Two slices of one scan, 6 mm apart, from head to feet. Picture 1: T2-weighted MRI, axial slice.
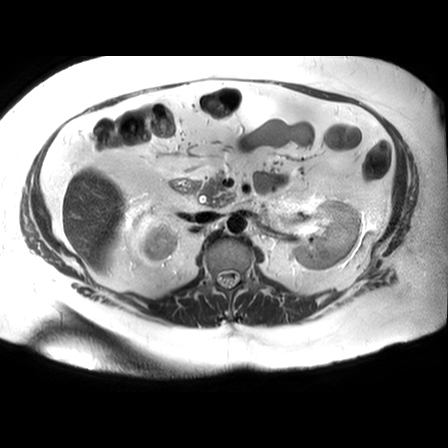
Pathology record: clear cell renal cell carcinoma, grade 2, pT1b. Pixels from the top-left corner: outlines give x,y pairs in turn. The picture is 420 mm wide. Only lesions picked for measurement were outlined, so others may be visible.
Measured lesion:
- Tumor in the left kidney: 31 × 30 mm; outline (278,201,286,201,294,204,297,211,297,219,292,230,279,231,269,226,267,213,271,204)
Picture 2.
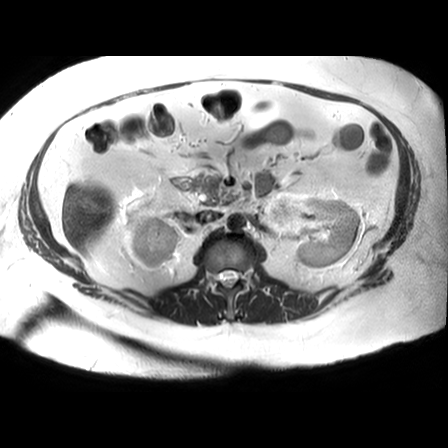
- Tumor in the left kidney: 43 × 39 mm; outline (282,190,291,191,298,195,302,203,302,215,300,222,292,231,287,233,275,233,264,225,261,217,261,206,268,195)